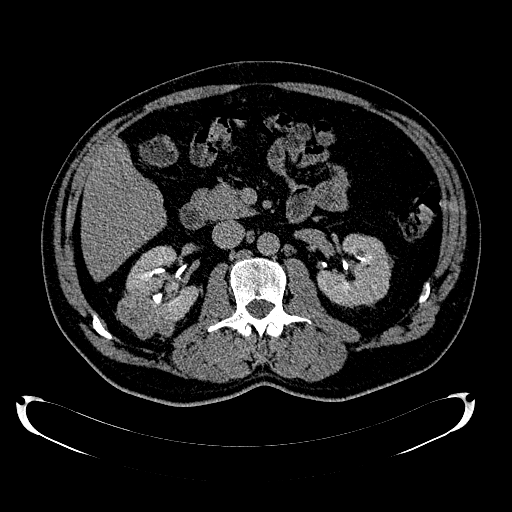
Delayed-phase CT, axial slice, soft-tissue window.
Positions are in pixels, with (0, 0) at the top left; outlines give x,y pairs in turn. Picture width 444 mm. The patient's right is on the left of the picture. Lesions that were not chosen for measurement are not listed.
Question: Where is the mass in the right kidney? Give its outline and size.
Answer: Outline (130,294,138,294,158,305,168,307,173,315,171,333,164,335,154,331,147,338,141,338,131,326,119,318,117,308,121,298), 5.3 × 3.3 cm.
Pathology of the mass in the right kidney: clear cell RCC.